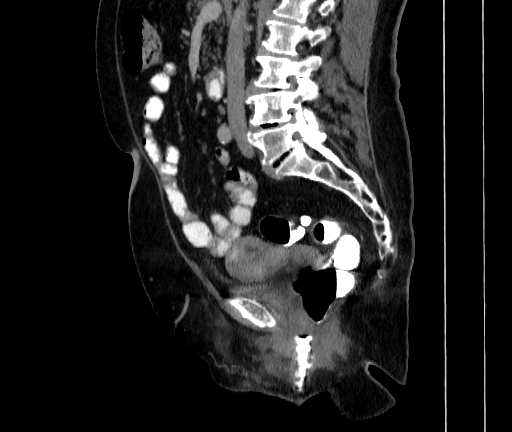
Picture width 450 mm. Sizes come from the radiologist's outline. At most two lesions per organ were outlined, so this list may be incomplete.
FINDINGS: The uterus with the tumor inside it is seen (86 × 41 mm).
IMPRESSION: Pathology of the tumor in the uterus: endometrioid endometrial carcinoma.
Venous-phase CT, sagittal reformat, soft-tissue window (W 400, L 90).